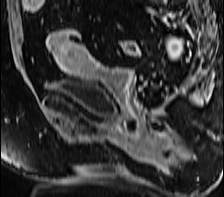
Post-contrast fat-suppressed T1-weighted MRI, sagittal reformat.
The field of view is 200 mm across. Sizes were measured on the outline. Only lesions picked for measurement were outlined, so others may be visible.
The tumor-bearing uterus is seen (76 × 30 mm).
Pathology of the tumor in the uterus: endometrioid adenocarcinoma of the endometrium.